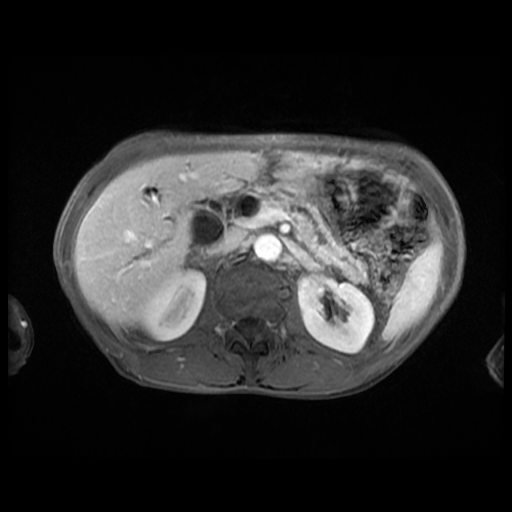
Axial slice of a post-contrast fat-suppressed T1-weighted MRI.
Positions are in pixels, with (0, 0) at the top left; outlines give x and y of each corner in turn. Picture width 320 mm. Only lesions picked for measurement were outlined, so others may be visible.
- Outlined region along the pancreatic duct (part 1 of 2): 37 × 9 mm; <outline>288 202 301 203 313 212 329 241 328 246 321 247 317 245 306 219 300 214 288 211 287 206</outline>
- Outlined region along the pancreatic duct (part 2 of 2): 15 mm in long axis; <outline>341 256 347 256 359 267 359 270 356 271 339 260 339 258</outline>